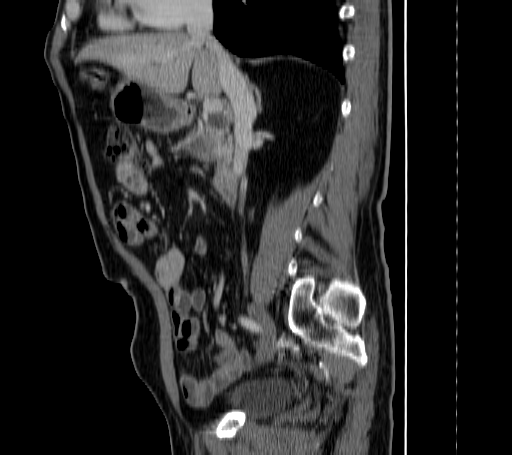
TECHNIQUE: Contrast-enhanced CT, sagittal reformat, soft-tissue window (W 400, L 90).
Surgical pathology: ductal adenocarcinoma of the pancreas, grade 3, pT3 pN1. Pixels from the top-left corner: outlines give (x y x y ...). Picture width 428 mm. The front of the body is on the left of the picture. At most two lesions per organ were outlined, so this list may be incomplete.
FINDINGS: A pancreatic head mass is seen (38 mm in long axis, averaging 60 HU); outline (195 123 202 123 210 126 207 130 216 135 216 139 223 141 214 153 216 157 221 160 200 161 192 153 188 151 187 135 194 128).